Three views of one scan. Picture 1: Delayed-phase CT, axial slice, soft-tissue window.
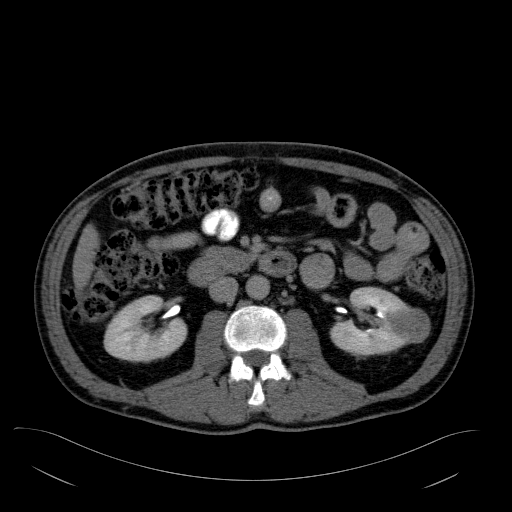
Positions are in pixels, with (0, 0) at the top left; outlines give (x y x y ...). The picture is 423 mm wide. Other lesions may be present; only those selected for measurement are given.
- Tumor in the left kidney: 3.7 cm in long axis; outline (404 307 413 307 424 312 431 323 429 335 421 341 409 341 403 339 390 329 388 320 390 313)
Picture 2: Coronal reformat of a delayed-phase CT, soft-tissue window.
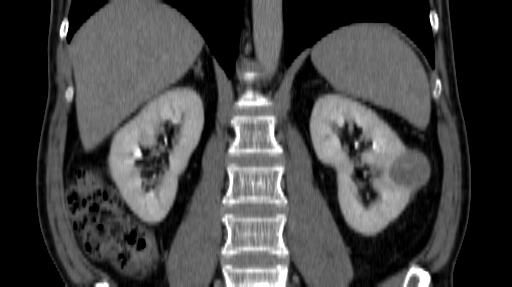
- Tumor in the left kidney: 3.7 × 3.3 cm; outline (405 149 418 149 429 161 428 165 431 169 427 180 418 188 404 188 396 184 388 176 389 163 392 160 397 158)
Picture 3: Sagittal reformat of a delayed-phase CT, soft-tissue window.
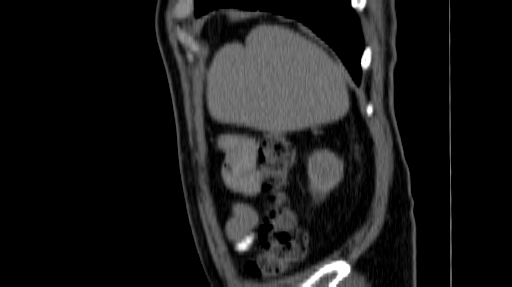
- Tumor in the left kidney: 3.5 × 2.9 cm; outline (314 149 329 149 338 157 342 163 342 173 340 180 330 188 316 187 312 184 307 169 307 160)
In three dimensions the tumor in the left kidney is 3.7 × 2.8 × 3.3 cm (long axis, short axis, height), with a volume near 18 mL. Pathologic stage pT1a, which fits its size.
The tumor in the left kidney proved to be clear cell renal cell carcinoma.